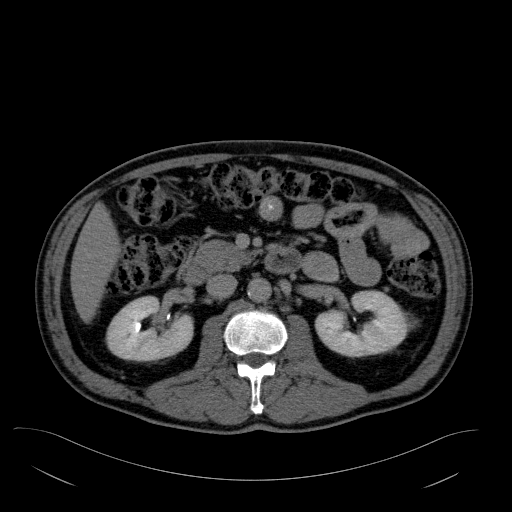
Picture 1: Axial slice of a contrast-enhanced CT (delayed phase), soft-tissue window (W 450, L 110).
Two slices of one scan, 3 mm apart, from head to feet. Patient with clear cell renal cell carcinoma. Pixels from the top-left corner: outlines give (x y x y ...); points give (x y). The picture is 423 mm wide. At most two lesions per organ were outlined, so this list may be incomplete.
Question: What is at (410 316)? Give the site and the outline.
Answer: Outer part of the mass in the left kidney, 16 mm in long axis; outline (406 313 413 313 419 318 419 325 417 329 406 329 404 317).
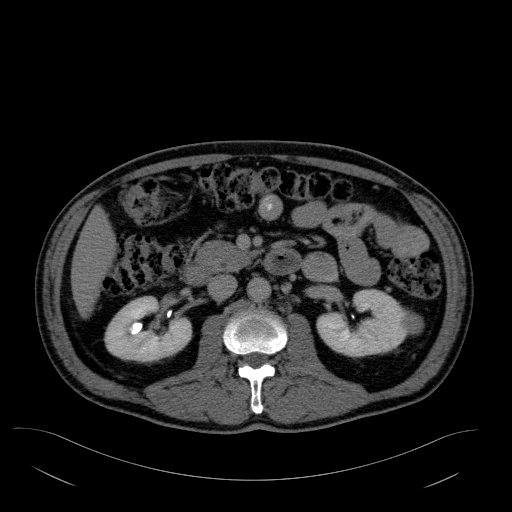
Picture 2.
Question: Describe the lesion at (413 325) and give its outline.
Answer: Mass in the left kidney, 22 × 17 mm; outline (406 311 412 311 417 313 422 317 423 321 423 328 418 334 413 335 408 333 404 329 401 322 401 316 403 312).